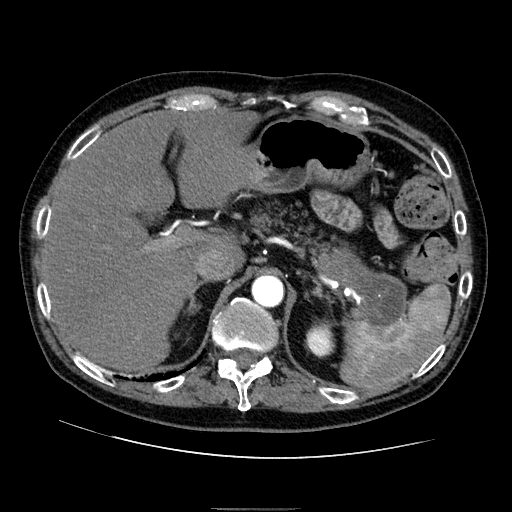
Picture 1: Contrast-enhanced CT (arterial phase), axial slice, soft-tissue window (W 360, L 60).
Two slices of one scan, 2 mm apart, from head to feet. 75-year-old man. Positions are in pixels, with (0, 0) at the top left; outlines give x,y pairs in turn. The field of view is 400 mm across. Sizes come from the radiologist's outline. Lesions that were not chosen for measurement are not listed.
- Tumor in the pancreas: 81 mm in long axis, averaging 30 HU; outline (328,248,347,249,366,266,399,279,406,291,403,315,396,321,381,325,367,321,356,292,319,273,317,266,318,255)
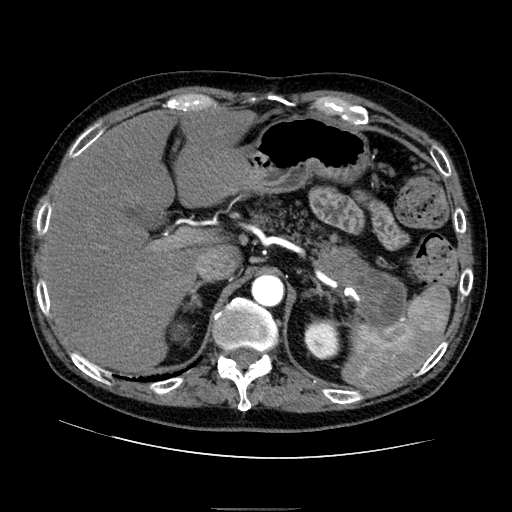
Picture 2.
- Tumor in the pancreas: 83 mm in long axis, mean 35 HU; outline (335,243,346,247,373,267,400,279,406,293,403,315,385,325,373,324,365,318,357,302,356,291,340,286,320,271,317,256,324,244)